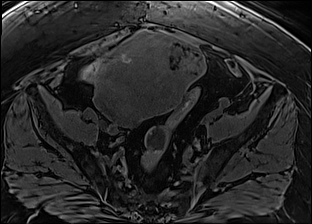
Picture 1: Axial slice of a post-contrast fat-suppressed T1-weighted MRI.
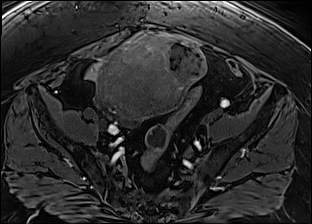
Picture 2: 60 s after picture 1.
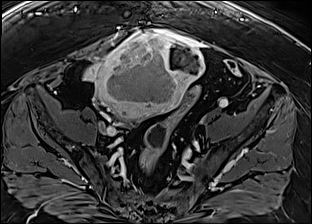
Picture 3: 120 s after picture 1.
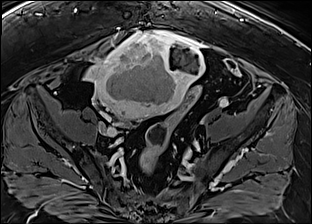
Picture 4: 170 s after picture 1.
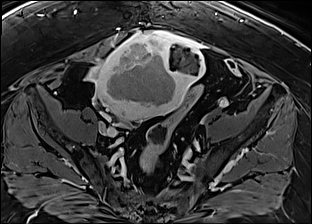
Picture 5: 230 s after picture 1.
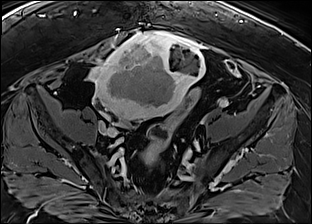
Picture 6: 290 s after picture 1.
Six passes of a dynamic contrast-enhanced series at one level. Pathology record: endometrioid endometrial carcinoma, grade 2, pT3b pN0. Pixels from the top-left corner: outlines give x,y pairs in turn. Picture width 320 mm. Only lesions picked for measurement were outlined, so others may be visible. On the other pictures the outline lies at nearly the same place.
The picture shows the uterus (wall and tumor together), 125 × 88 mm; outline (141,31,153,31,174,37,196,48,203,56,204,73,190,85,178,104,168,113,142,122,136,129,130,130,112,124,92,105,97,74,103,62,134,34).
Signal of the uterus (wall and tumor together), relative to picture 1: 1.2× on picture 2, 2.2× on picture 3, 2.3× on picture 4, 2.3× on picture 5 and 2.2× on picture 6.